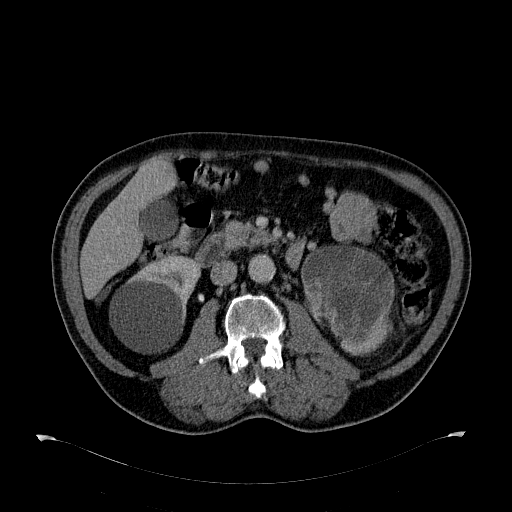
TECHNIQUE: Venous-phase CT, axial slice, soft-tissue window (W 400, L 90), mean of 3 thin slices.
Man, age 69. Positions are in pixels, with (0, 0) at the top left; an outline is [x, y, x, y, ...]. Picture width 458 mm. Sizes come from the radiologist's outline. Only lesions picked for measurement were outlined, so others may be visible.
FINDINGS: The picture shows a mass in the left kidney, 106 mm in long axis, about 30 HU; outline [335, 244, 356, 245, 377, 254, 389, 267, 395, 283, 390, 313, 390, 335, 379, 350, 364, 354, 355, 354, 341, 346, 329, 325, 311, 306, 304, 291, 301, 272, 303, 263, 314, 251].
IMPRESSION: The mass in the left kidney proved to be clear cell renal cell carcinoma.